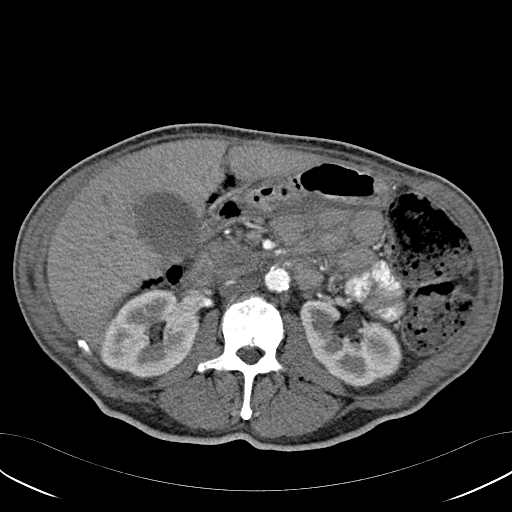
Contrast-enhanced CT (arterial phase), axial slice, soft-tissue window.
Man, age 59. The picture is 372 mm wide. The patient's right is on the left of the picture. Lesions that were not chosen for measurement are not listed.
A mass in the pancreas is seen (28 × 23 mm).